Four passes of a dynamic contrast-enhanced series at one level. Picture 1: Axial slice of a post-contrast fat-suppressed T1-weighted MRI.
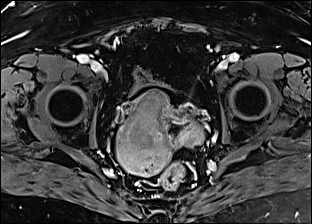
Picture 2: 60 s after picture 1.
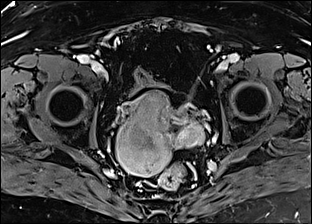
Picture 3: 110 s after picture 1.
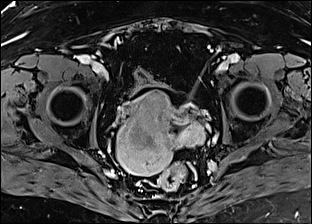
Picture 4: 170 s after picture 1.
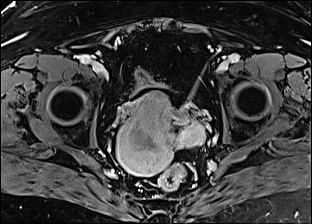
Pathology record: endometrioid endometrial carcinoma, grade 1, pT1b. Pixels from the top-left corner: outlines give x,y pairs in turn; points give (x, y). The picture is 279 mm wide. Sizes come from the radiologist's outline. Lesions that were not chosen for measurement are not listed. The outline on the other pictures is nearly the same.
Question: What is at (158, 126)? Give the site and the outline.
Answer: Tumor-bearing uterus, 80 × 54 mm; outline (152,90,162,91,167,95,172,110,170,124,173,156,170,164,158,173,136,176,121,167,115,154,115,141,122,125,122,106).